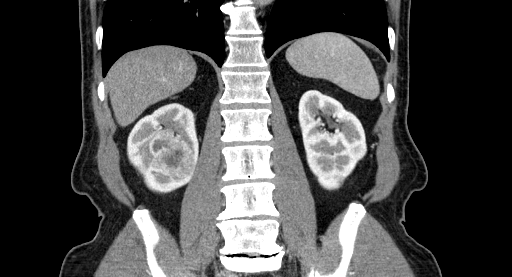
Contrast-enhanced CT, coronal reformat, soft-tissue window (W 350, L 50).
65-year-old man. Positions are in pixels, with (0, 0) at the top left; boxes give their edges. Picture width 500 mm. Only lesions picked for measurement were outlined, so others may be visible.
[{"finding": "right renal mass", "details": "5.7 cm in long axis, mean 100 HU", "box": "(left=149, top=129, right=195, bottom=177)"}]
The right renal mass proved to be renal cell carcinoma of the clear cell type.